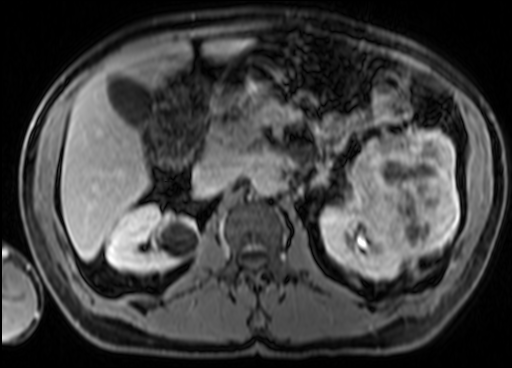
Picture 1: Post-contrast fat-suppressed T1-weighted MRI, axial slice.
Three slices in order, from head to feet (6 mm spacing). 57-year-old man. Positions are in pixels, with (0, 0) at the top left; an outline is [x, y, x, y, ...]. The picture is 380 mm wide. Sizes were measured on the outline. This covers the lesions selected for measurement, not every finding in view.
A left renal mass is seen (9.7 × 8.4 cm); outline [407, 130, 439, 132, 448, 138, 453, 157, 457, 184, 457, 221, 444, 244, 418, 254, 394, 254, 368, 229, 354, 203, 354, 161, 362, 146, 371, 138].
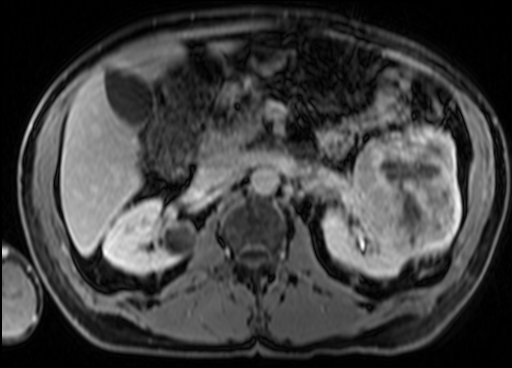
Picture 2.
A left renal mass is seen (10.0 cm in long axis); outline [409, 127, 441, 129, 450, 136, 455, 154, 459, 221, 449, 242, 419, 255, 392, 254, 373, 238, 353, 204, 356, 159, 363, 144, 371, 136].
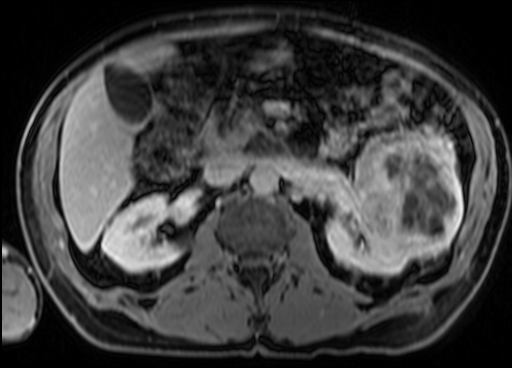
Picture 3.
Left renal mass: 9.7 × 8.5 cm; outline [407, 129, 438, 132, 448, 140, 457, 167, 460, 186, 458, 224, 452, 237, 442, 246, 419, 253, 395, 253, 382, 246, 373, 237, 354, 203, 356, 162, 363, 145, 372, 137].
Pathology of the left renal mass: clear cell renal cell carcinoma.